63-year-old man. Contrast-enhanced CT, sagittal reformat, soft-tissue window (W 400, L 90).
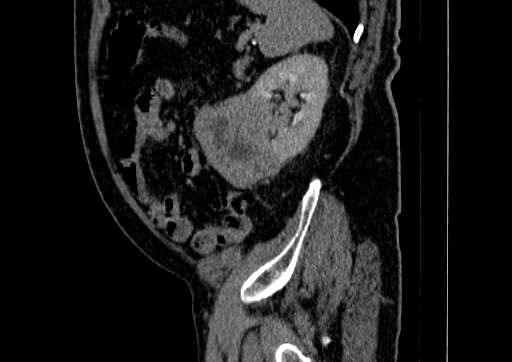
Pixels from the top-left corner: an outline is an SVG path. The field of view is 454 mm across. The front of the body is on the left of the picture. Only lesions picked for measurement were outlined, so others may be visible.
FINDINGS: Mass in the left kidney: 90 × 81 mm, about 50 HU; outline M243 93L268 98V101L277 103L291 122L278 129L276 139L273 141L275 143L279 170L254 185L239 188L231 185L208 161L196 136L194 119L202 108L219 105L227 98Z.
IMPRESSION: The mass in the left kidney proved to be clear cell RCC.